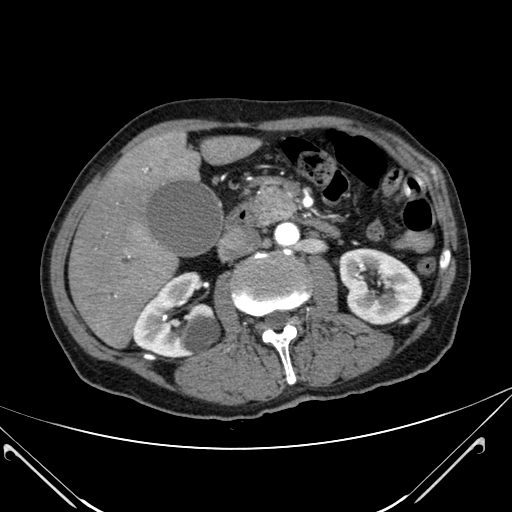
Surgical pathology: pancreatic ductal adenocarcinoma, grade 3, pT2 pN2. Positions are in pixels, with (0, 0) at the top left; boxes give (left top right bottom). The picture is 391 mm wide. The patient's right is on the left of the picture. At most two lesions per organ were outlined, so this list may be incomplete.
- Tumor in the head of the pancreas: 16 mm in long axis; box (255 190 274 209)
Contrast-enhanced CT, axial slice, soft-tissue window, mean of 3 thin slices.